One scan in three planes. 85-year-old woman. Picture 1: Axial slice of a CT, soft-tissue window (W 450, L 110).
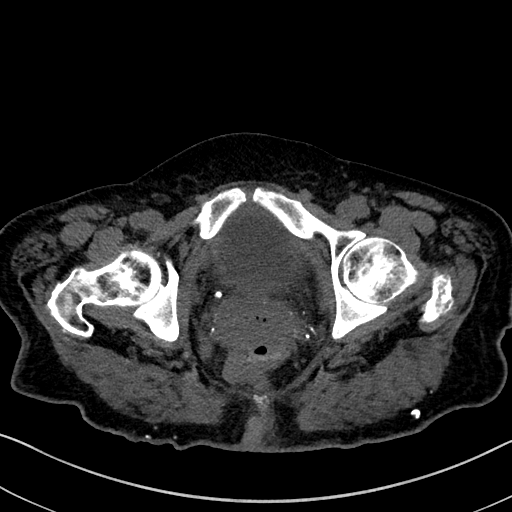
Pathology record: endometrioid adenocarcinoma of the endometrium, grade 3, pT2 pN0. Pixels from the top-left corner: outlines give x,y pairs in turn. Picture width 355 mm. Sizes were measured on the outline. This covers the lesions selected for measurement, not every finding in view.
The picture shows the uterus (wall and tumor together), 58 × 31 mm; outline (234,298,256,305,277,303,284,305,292,312,295,326,293,332,285,336,251,334,231,343,223,343,215,336,213,318,224,299).
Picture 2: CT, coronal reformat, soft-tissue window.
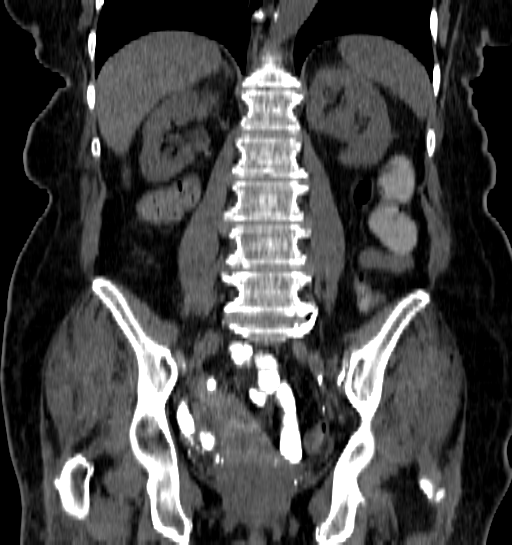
The picture shows the uterus (wall and tumor together), 89 mm in long axis; outline (196,394,233,394,257,420,278,452,288,460,295,472,293,478,216,478,213,473,212,456,221,438,196,422,193,405). The outer part of the left iliac lymph node is seen (10 × 9 mm); outline (330,363,335,364,340,369,335,375,328,375,326,370,327,365).
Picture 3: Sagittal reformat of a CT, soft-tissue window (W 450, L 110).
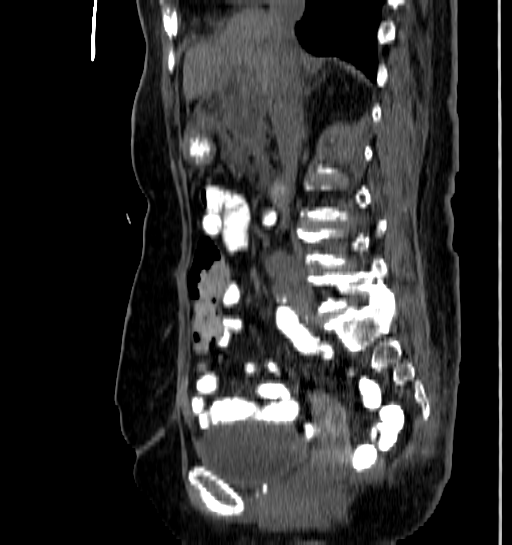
Right retroperitoneal lymph node: 30 × 21 mm; outline (285,251,294,256,297,263,303,269,303,273,291,280,275,280,268,275,262,264,270,252). The uterus (wall and tumor together) is seen (67 mm in long axis); outline (325,394,336,399,346,412,351,447,342,460,345,469,341,474,322,483,289,483,288,481,312,458,314,446,319,439,311,413,310,395).
In three dimensions the uterus (wall and tumor together) is 58 × 31 mm across and 63 mm from top to bottom, with a volume near 53 mL.